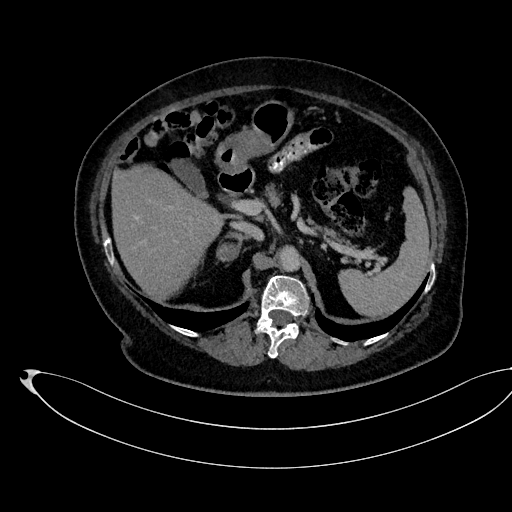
Venous-phase CT, axial slice, soft-tissue window.
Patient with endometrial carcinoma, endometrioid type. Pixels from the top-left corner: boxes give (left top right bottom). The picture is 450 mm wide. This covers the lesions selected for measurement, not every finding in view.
Selected for measurement: Right adrenal lesion: 2.2 × 1.9 cm; box (216 241 239 261).